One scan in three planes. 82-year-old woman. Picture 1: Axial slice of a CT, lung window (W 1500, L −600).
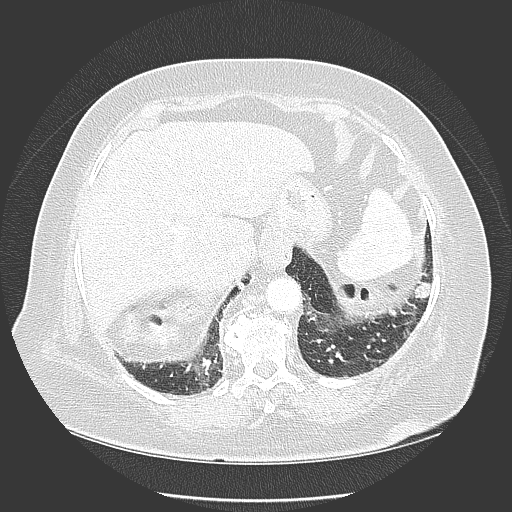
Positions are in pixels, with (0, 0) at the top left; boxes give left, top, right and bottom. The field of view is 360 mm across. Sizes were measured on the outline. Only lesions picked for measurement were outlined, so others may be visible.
Measured lesion: Left pulmonary lesion: 1.4 × 1.1 cm; <box>415 282 430 298</box>.
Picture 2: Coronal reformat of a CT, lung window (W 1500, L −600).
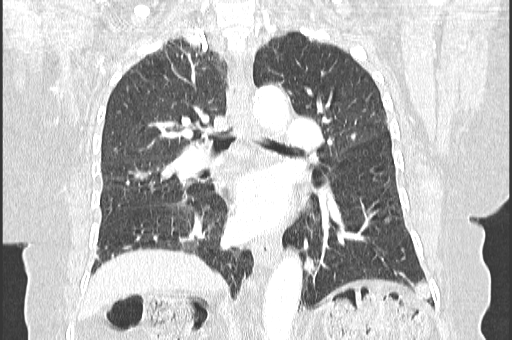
The picture shows a left pulmonary lesion, 1.5 × 1.1 cm; <box>414 281 430 298</box>.
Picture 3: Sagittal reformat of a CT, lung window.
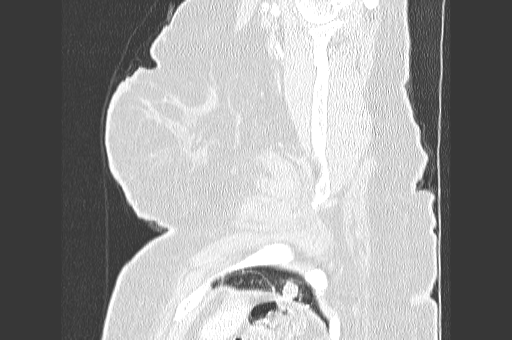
A left pulmonary lesion is seen (1.3 cm in long axis); <box>282 281 298 296</box>.
In three dimensions the left pulmonary lesion is 1.4 × 1.1 cm across and 1.2 cm from top to bottom, with a volume near 0.9 mL.